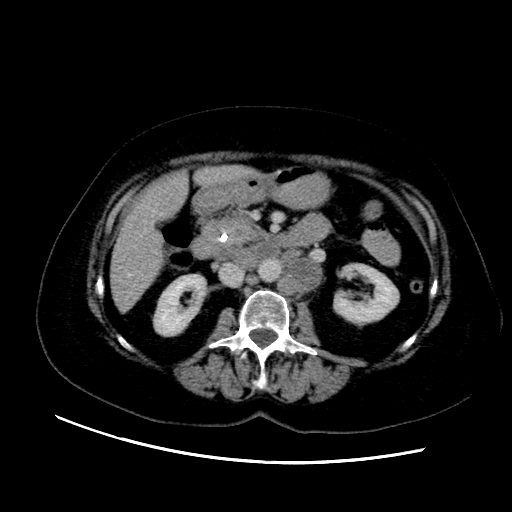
Picture 1: Contrast-enhanced CT, axial slice, soft-tissue window.
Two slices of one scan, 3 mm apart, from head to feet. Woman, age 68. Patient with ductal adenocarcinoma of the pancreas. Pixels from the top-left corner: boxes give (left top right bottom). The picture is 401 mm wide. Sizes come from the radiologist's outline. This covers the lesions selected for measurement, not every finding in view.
Measured lesions:
- Edge of the pancreatic lesion: 10 × 9 mm; box (232 227 242 238)
- Para-aortic lymph node (no. 1): 20 × 17 mm; box (234 247 256 269)
- Para-aortic lymph node (no. 2): 27 mm in short axis; box (288 257 321 291)
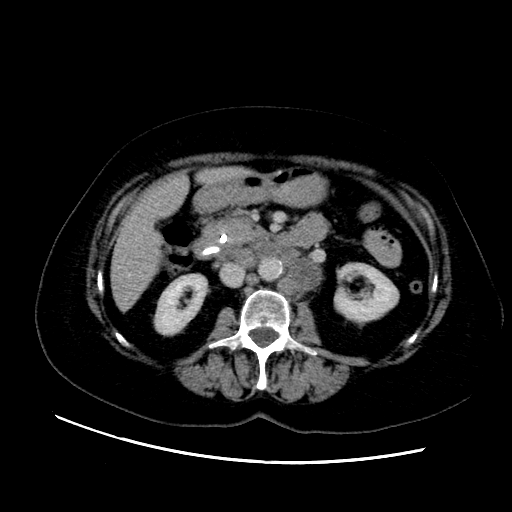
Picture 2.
- Para-aortic lymph node (no. 1): 19 × 15 mm; box (235 247 255 267)
- Para-aortic lymph node (no. 2): 28 × 25 mm; box (288 258 321 290)